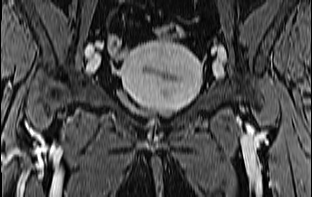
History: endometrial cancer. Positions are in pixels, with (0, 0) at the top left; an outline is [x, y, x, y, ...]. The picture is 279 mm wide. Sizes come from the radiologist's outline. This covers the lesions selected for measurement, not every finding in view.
The picture shows the tumor-bearing uterus, 78 × 64 mm; outline [150, 40, 173, 40, 192, 51, 199, 61, 203, 75, 200, 89, 191, 102, 178, 111, 141, 109, 124, 89, 121, 77, 116, 74, 133, 47].
Post-contrast fat-suppressed T1-weighted MRI, coronal reformat.